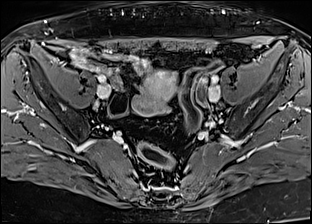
Picture 1: Axial slice of a post-contrast fat-suppressed T1-weighted MRI.
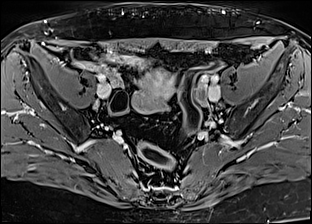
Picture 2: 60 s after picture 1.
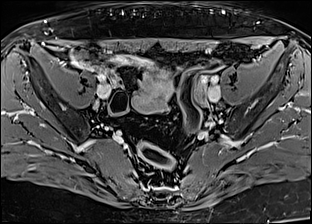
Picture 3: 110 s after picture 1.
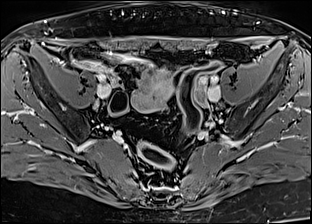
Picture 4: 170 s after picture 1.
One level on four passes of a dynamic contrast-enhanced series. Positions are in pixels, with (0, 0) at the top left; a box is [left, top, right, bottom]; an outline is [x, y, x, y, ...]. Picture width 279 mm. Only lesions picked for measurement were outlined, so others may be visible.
FINDINGS:
1. The picture shows a right pelvic lymph node, 5 mm in short axis; box [92, 98, 99, 109].
2. Outer part of the uterus: 25 × 21 mm; outline [158, 71, 168, 72, 172, 75, 173, 90, 168, 97, 156, 95, 151, 88, 152, 78].
3. The edge of the left pelvic lymph node is seen (6 mm in short axis); box [218, 103, 224, 108].